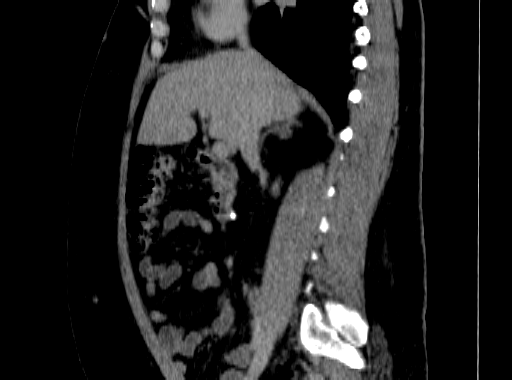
TECHNIQUE: Contrast-enhanced CT, sagittal reformat, soft-tissue window (W 300, L 70).
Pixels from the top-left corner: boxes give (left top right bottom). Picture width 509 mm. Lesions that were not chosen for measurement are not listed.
FINDINGS: The picture shows a right adrenal lesion, 17 × 13 mm, about 10 HU; box (276 127 292 138).